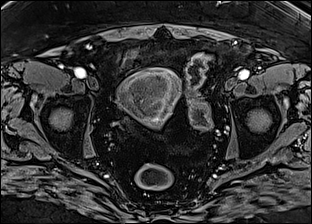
Picture 1: Axial slice of a fat-suppressed T1-weighted MRI.
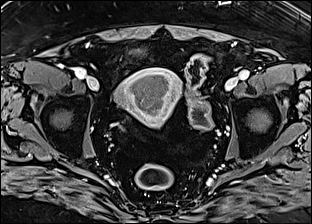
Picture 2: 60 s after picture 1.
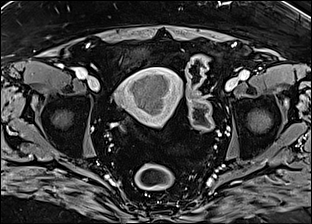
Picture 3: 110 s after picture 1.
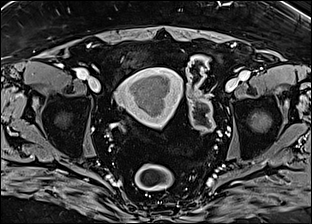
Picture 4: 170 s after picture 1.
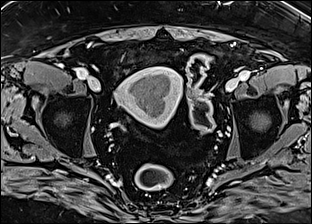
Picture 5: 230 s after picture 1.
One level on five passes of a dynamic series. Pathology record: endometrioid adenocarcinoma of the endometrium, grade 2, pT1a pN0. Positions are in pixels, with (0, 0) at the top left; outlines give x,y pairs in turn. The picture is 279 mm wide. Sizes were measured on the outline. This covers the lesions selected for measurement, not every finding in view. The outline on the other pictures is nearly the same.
Uterus with the tumor inside it: 6.4 × 5.5 cm; outline (150,67,170,68,182,79,182,91,177,107,168,122,160,128,151,127,134,118,118,105,113,95,116,87,125,78).
Signal of the uterus with the tumor inside it, relative to picture 1: 1.5× on picture 2, 1.5× on picture 3, 1.5× on picture 4 and 1.5× on picture 5.